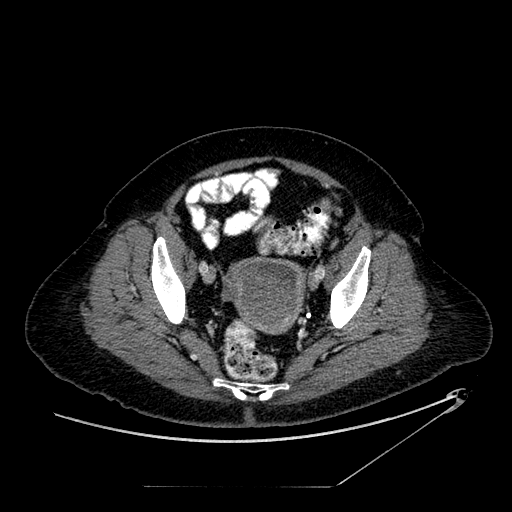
Picture 1: Axial slice of a contrast-enhanced CT, soft-tissue window (W 400, L 90).
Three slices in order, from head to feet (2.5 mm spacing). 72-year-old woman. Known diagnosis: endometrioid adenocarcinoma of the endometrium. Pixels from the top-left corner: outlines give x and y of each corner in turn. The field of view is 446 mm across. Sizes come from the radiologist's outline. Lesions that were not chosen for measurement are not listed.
[{"finding": "uterus (wall and tumor together)", "details": "75 × 67 mm, about 65 HU", "outline": "<outline>266 257 283 260 301 268 305 277 302 301 295 321 287 331 267 333 249 326 244 321 235 302 231 280 231 269 235 262 242 259</outline>"}]
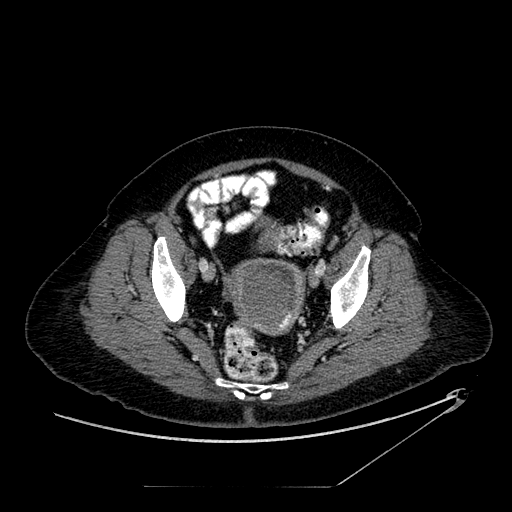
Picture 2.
[{"finding": "uterus (wall and tumor together)", "details": "73 × 69 mm, mean 70 HU", "outline": "<outline>244 261 283 261 295 266 303 274 304 289 299 311 293 325 285 333 263 333 246 325 237 316 232 274</outline>"}]
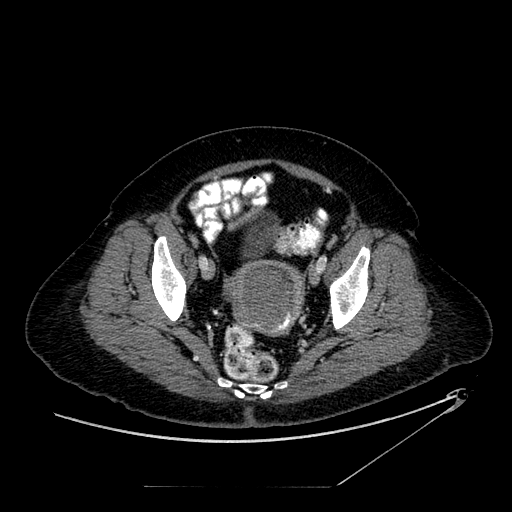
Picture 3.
[{"finding": "uterus (wall and tumor together)", "details": "71 × 71 mm, mean 70 HU", "outline": "<outline>277 260 293 266 301 273 304 281 303 296 296 320 288 333 279 336 244 326 235 320 232 281 236 270 247 263</outline>"}]